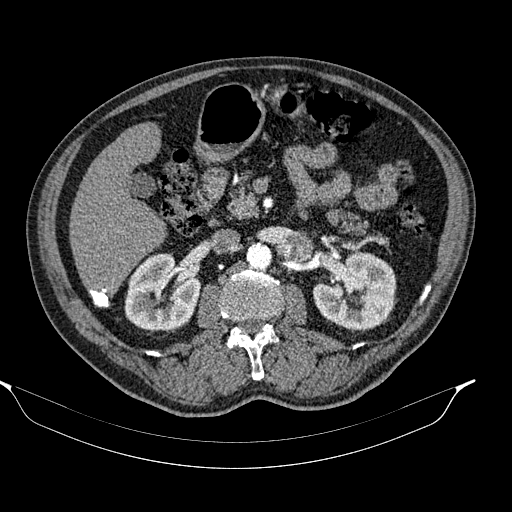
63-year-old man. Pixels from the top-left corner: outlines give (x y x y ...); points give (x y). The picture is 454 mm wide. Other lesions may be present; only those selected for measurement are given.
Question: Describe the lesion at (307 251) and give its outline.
Answer: Retroperitoneal lymph node, 33 × 27 mm, mean 75 HU; outline (303 232 308 234 312 240 313 244 312 254 310 258 302 261 295 261 279 255 277 250 277 245 279 240 292 233).
Contrast-enhanced CT (arterial phase), axial slice, soft-tissue window (W 400, L 40).